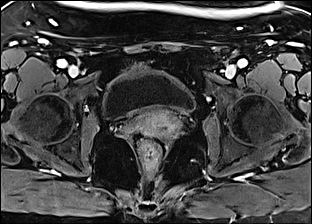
TECHNIQUE: Axial slice of a post-contrast fat-suppressed T1-weighted MRI.
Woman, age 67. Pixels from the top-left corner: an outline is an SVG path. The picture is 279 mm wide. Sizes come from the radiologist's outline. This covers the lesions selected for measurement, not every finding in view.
FINDINGS: Edge of the uterus: 26 × 22 mm; outline M154 111H162L166 112L172 121V130L163 135H158L150 132L145 124V119L148 114Z.